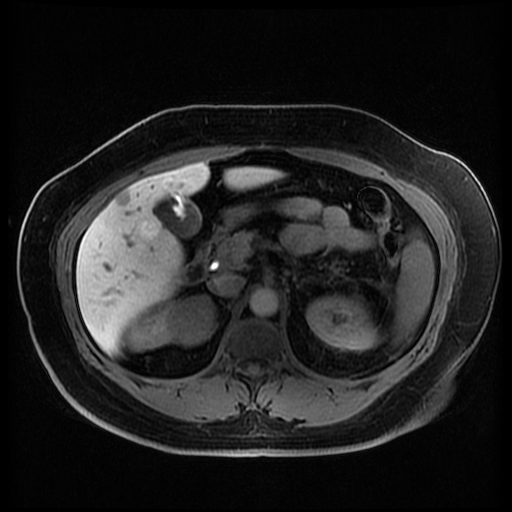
Picture 1: Axial slice of a post-contrast fat-suppressed T1-weighted MRI.
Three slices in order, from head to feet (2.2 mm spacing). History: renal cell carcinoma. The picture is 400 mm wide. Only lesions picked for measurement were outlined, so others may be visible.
| Finding | Details |
|---|---|
| Hepatic lesion | 17 mm in long axis |
| Mass in the right kidney | 43 mm in long axis |
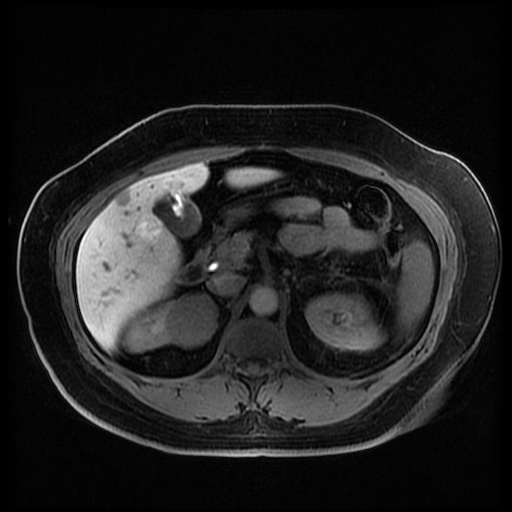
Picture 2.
| Finding | Details |
|---|---|
| Hepatic lesion | 22 mm in long axis |
| Mass in the right kidney | 47 × 41 mm |
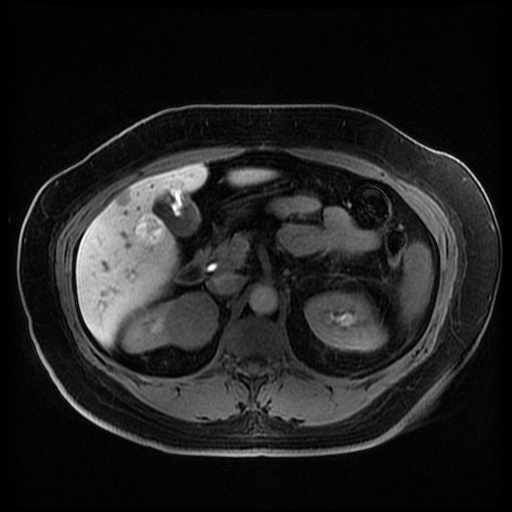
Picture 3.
| Finding | Details |
|---|---|
| Hepatic lesion | 26 × 25 mm |
| Mass in the right kidney | 47 mm in long axis |